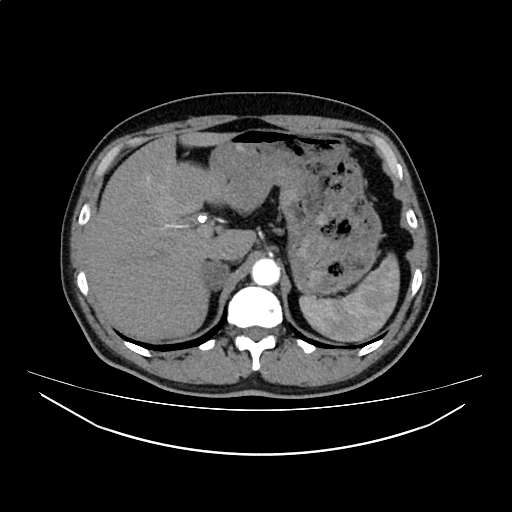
Picture 1: Axial slice of a contrast-enhanced CT, soft-tissue window.
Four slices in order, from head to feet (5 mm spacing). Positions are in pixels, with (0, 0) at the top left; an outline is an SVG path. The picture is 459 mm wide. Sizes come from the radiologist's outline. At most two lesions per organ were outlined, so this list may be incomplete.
Selected for measurement:
- Right adrenal mass: 28 mm in long axis; outline M209 261H215L226 264L229 270V274L223 286L221 289L216 290H213L208 288L202 280L201 276V271L204 264Z
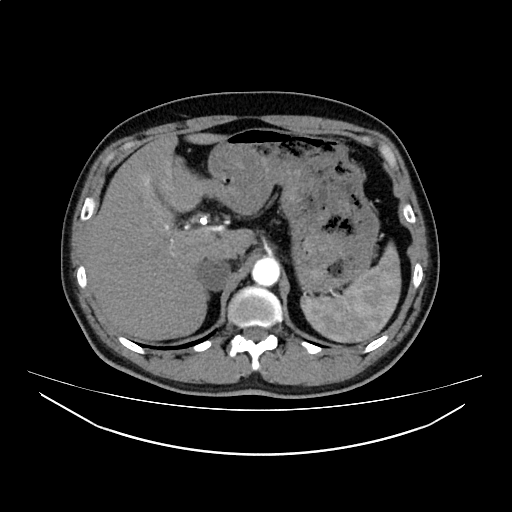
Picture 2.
- Right adrenal mass: 32 × 29 mm; outline M209 259L222 260L227 262L230 268V274L223 287L214 291H210L203 288L199 284L197 277L198 266L201 263Z
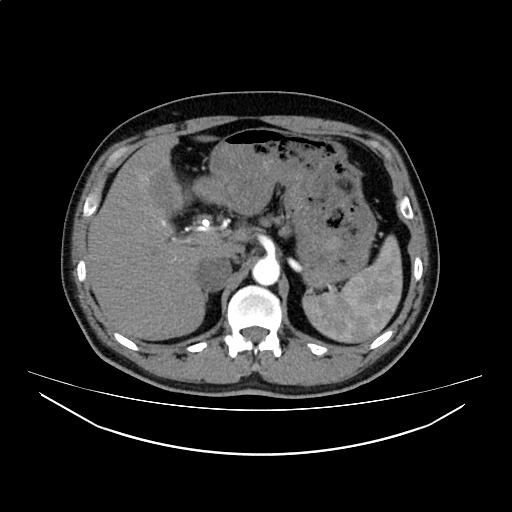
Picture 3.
- Right adrenal mass: 33 mm in long axis; outline M219 259L226 260L229 263V275L222 287L217 291H207L199 284L196 277V269L203 260Z
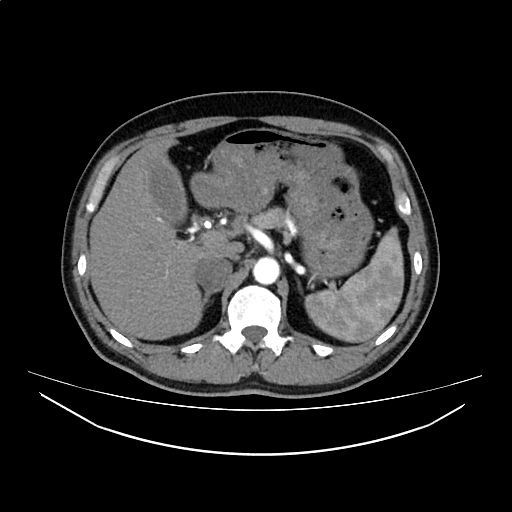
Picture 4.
- Right adrenal mass: 34 mm in long axis; outline M206 259H222L230 263L231 273L218 291L208 292L196 281L194 274L195 267L200 261Z